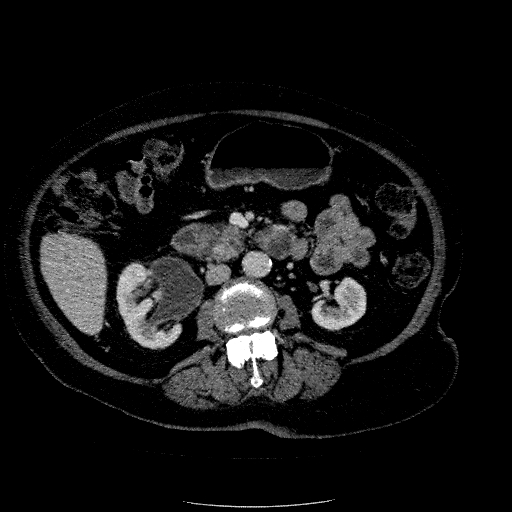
Contrast-enhanced CT, axial slice, soft-tissue window (W 300, L 70).
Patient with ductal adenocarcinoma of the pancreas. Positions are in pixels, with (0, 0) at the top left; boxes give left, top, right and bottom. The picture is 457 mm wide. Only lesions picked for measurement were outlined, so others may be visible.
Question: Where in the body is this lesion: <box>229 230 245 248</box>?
Answer: Mass in the head of the pancreas, 1.8 cm in long axis.